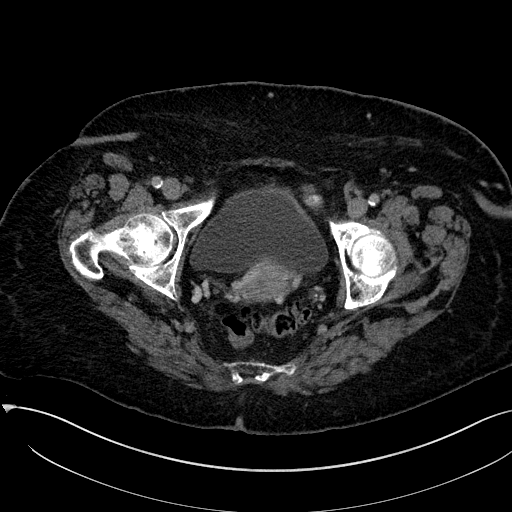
TECHNIQUE: Contrast-enhanced CT, axial slice, soft-tissue window.
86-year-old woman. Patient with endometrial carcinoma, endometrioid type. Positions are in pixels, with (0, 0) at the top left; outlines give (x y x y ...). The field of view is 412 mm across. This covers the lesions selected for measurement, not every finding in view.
FINDINGS: The tumor-bearing uterus is seen (61 × 36 mm); outline (267 260 278 262 302 277 300 286 287 294 281 303 259 300 238 303 229 297 234 280).